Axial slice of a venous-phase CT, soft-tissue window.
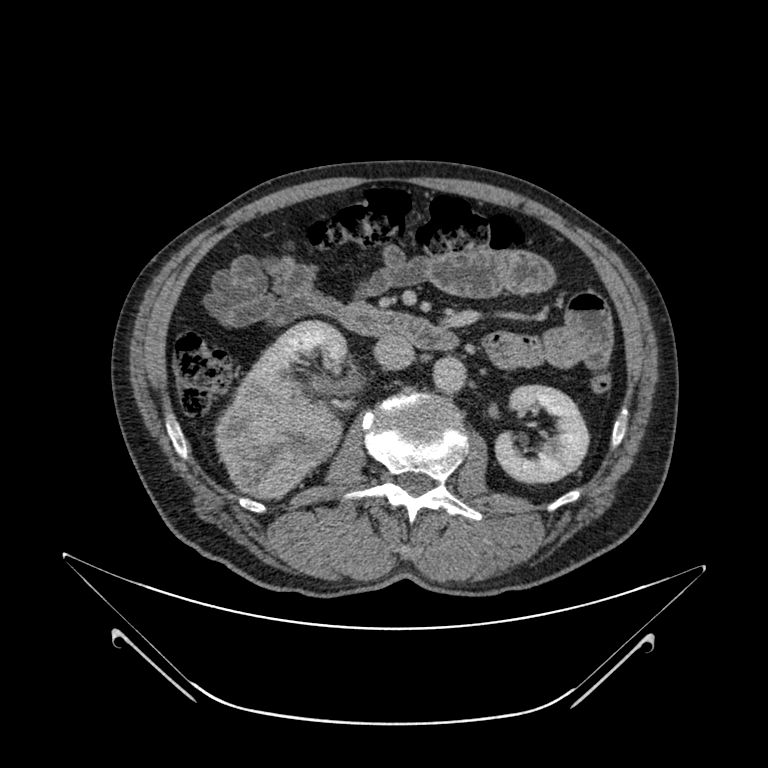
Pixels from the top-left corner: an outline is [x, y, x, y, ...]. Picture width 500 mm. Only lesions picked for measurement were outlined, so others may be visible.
Outlined region in the right kidney: 85 × 79 mm; outline [279, 370, 287, 372, 309, 398, 337, 417, 340, 435, 324, 461, 280, 497, 256, 498, 239, 491, 228, 477, 216, 447, 215, 427, 242, 381, 258, 373]. The picture shows a left renal lesion, 19 × 17 mm; outline [553, 436, 561, 437, 565, 440, 568, 446, 567, 455, 559, 461, 552, 461, 542, 456, 540, 450, 540, 445, 544, 440].